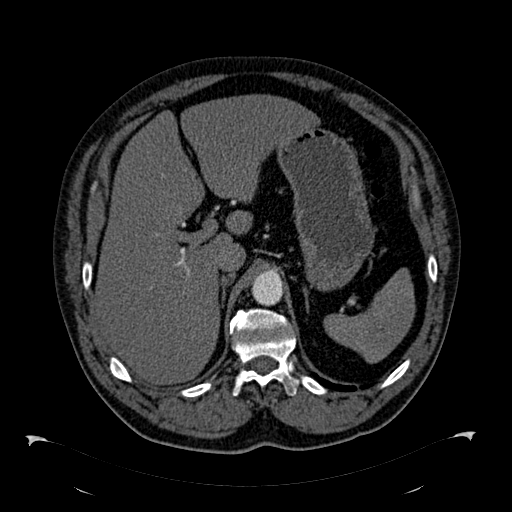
Contrast-enhanced CT, axial slice, soft-tissue window (W 450, L 110), mean of 3 thin slices.
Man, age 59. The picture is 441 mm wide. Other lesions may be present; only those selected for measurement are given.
Measured lesion: The picture shows a right adrenal lesion, 15 mm in long axis, mean 25 HU.